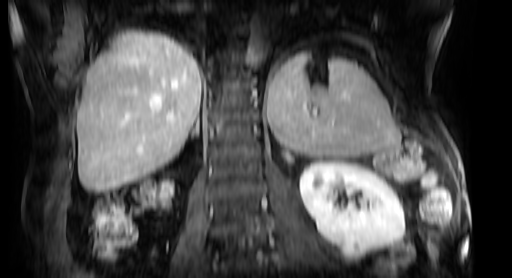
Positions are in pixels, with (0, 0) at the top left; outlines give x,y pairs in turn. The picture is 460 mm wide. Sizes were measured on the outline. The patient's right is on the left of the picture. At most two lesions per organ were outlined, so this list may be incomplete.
- Mass in the left kidney: 27 × 24 mm; outline (344,235,351,235,359,238,369,246,369,250,362,258,356,261,345,261,340,247,344,240)
Tissue diagnosis of the mass in the left kidney: clear cell renal cell carcinoma.
Post-contrast fat-suppressed T1-weighted MRI, coronal reformat.